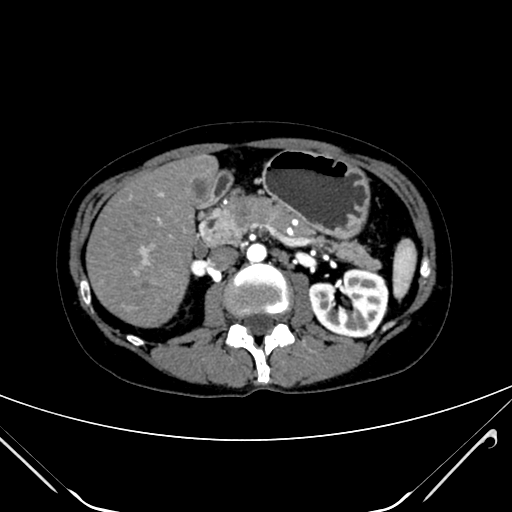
Picture 1: Axial slice of a contrast-enhanced CT, soft-tissue window.
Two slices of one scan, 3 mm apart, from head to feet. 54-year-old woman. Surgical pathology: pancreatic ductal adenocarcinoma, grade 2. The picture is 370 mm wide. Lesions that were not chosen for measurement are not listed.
A mass in the head of the pancreas is seen (32 × 23 mm).
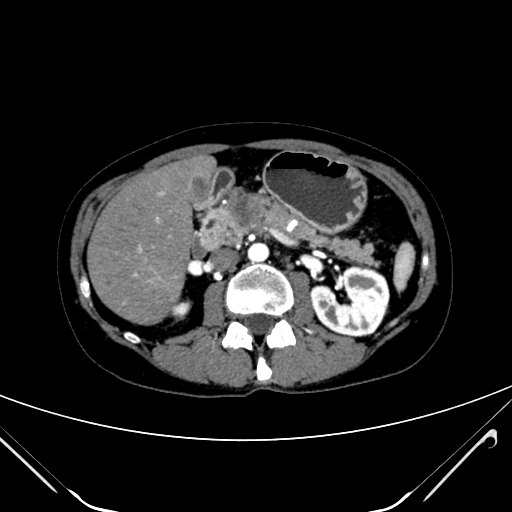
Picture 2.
Mass in the head of the pancreas: 34 × 23 mm.